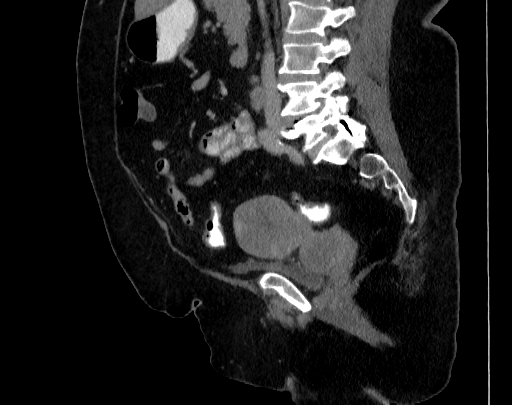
Sagittal reformat of a CT, soft-tissue window (W 400, L 90).
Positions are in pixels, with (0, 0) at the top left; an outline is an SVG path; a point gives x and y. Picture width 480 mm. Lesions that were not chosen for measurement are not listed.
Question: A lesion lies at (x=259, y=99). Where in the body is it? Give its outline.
Answer: Retroperitoneal lymph node, 15 mm in short axis; outline M255 85H260V89L264 93L263 103L257 111H253V107L249 102V93L252 88L255 87Z.
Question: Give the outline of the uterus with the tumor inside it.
Answer: Outline M261 195H276L307 221L305 225L312 226V230L342 227L357 245L350 273L347 276H330L311 270L300 258L299 246L281 260L258 257L246 252L236 238L233 217L236 208Z, 124 × 61 mm.
Pathology of the tumor in the uterus: endometrial carcinoma, endometrioid type.